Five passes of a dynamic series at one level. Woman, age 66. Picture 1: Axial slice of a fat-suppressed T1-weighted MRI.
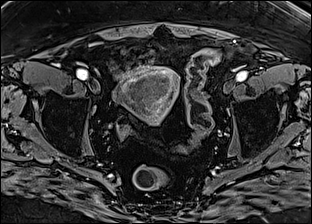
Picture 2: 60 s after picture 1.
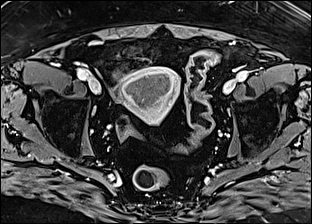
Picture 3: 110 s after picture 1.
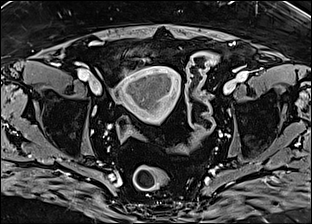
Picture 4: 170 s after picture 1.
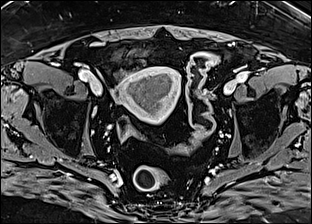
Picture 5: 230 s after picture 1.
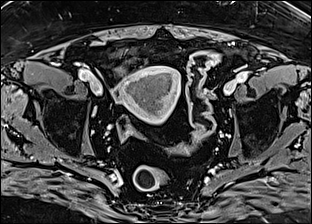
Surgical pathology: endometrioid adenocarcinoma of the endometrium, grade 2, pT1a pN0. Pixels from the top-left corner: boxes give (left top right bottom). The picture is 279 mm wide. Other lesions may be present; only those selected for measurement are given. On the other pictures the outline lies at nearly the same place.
The tumor-bearing uterus is seen (5.9 cm in long axis); box (118 66 181 124).
Signal of the tumor-bearing uterus, relative to picture 1: 1.4× on picture 2, 1.4× on picture 3, 1.4× on picture 4 and 1.4× on picture 5.